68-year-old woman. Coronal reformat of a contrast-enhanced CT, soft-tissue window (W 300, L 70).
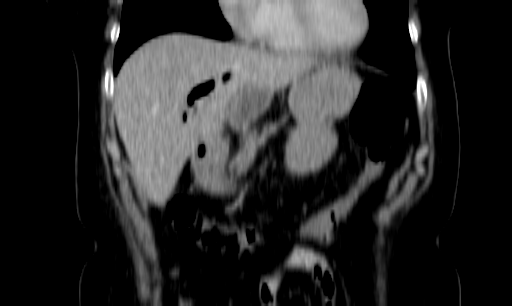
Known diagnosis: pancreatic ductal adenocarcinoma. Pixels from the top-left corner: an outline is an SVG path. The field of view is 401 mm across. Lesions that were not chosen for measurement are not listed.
FINDINGS: Peripancreatic lymph node: 4.5 × 2.9 cm, averaging 55 HU; outline M253 80L268 85L272 91L269 105L264 113L240 129L231 128L223 116L228 96L242 85Z.